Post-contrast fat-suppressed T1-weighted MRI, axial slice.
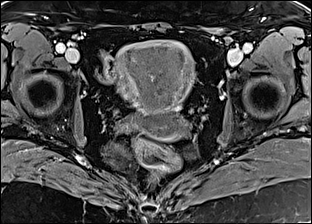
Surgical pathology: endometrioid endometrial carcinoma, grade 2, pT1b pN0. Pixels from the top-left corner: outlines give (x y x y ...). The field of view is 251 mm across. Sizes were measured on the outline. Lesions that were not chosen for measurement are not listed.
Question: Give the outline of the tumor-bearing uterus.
Answer: Outline (170 41 184 46 186 51 187 83 179 101 172 109 149 115 138 110 126 96 118 66 118 53 123 47 140 42), 64 × 61 mm.